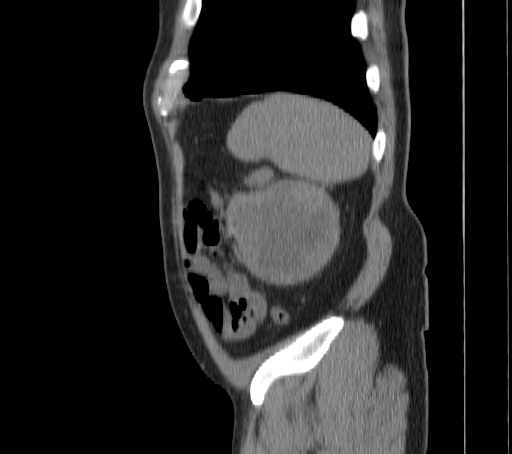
CT without IV contrast, sagittal reformat, soft-tissue window (W 400, L 40).
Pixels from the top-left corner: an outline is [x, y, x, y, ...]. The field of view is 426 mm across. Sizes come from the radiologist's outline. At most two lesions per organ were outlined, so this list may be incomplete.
- Tumor in the left kidney: 9.7 × 9.2 cm, mean 25 HU; outline [275, 180, 309, 180, 326, 191, 336, 210, 339, 232, 336, 247, 324, 265, 307, 280, 295, 284, 268, 283, 247, 269, 237, 247, 237, 242, 228, 230, 227, 210, 231, 199, 266, 186]
Pathology of the tumor in the left kidney: clear cell renal cell carcinoma.